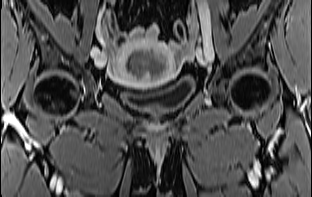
TECHNIQUE: Post-contrast fat-suppressed T1-weighted MRI, coronal reformat.
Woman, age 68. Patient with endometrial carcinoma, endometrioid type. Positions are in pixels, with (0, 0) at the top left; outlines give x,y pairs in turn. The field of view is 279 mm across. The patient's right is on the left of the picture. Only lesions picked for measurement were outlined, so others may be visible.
FINDINGS: The picture shows the uterus with the tumor inside it, 63 × 44 mm; outline (135,40,160,40,172,52,178,71,173,80,155,89,131,89,116,84,108,75,124,47).